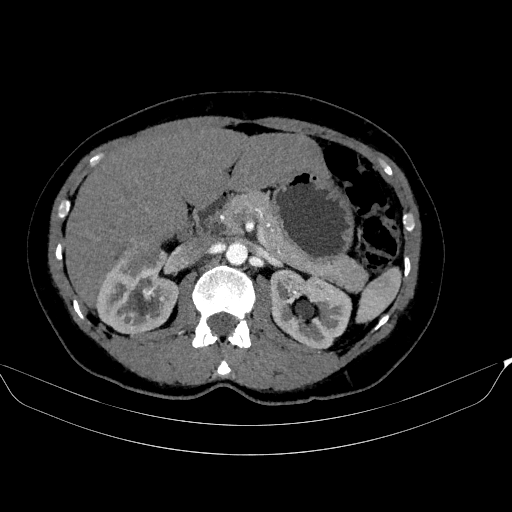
Picture 1: Contrast-enhanced CT (arterial phase), axial slice, soft-tissue window (W 300, L 70).
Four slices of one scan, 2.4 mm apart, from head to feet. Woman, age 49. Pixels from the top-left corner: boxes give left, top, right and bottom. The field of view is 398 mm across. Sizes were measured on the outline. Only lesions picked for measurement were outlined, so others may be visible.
[{"finding": "edge of the tumor in the right kidney", "details": "27 mm in long axis", "box": "<box>126 235 160 255</box>"}]
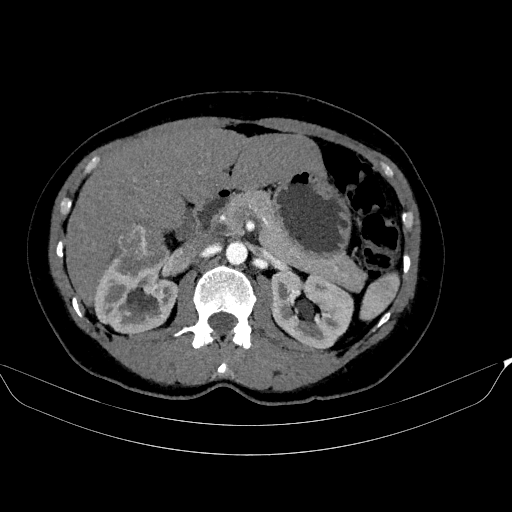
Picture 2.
[{"finding": "outer part of the tumor in the right kidney", "details": "38 × 30 mm", "box": "<box>118 224 165 261</box>"}]
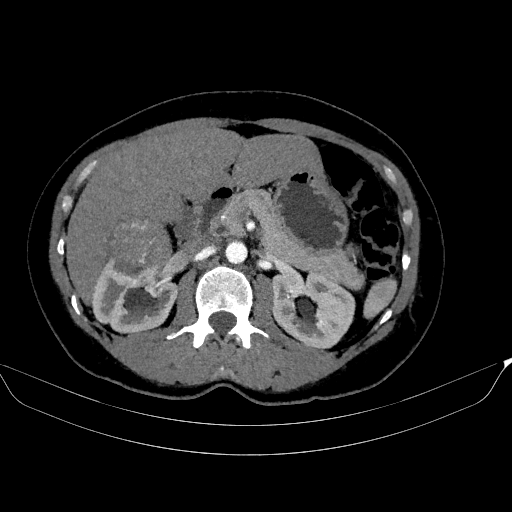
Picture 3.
[{"finding": "edge of the tumor in the right kidney", "details": "50 × 38 mm", "box": "<box>110 217 171 267</box>"}]
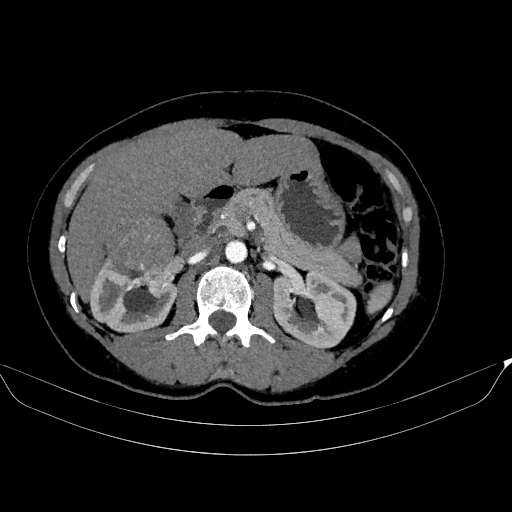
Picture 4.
[{"finding": "tumor in the right kidney", "details": "55 × 46 mm, about 60 HU", "box": "<box>106 212 174 271</box>"}]
The tumor in the right kidney proved to be clear cell renal cell carcinoma.